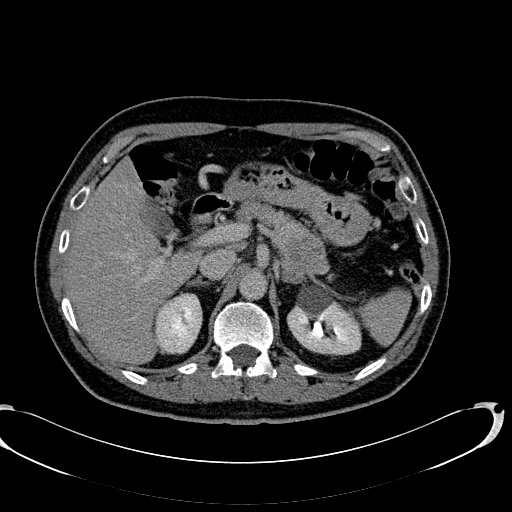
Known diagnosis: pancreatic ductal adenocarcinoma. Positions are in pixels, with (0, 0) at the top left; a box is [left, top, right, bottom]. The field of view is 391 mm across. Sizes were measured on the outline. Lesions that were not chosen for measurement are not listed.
Measured lesion: The picture shows a tumor in the pancreas, 41 mm in long axis, about 80 HU; box [283, 232, 327, 274].
CT, axial slice, soft-tissue window (W 400, L 90).